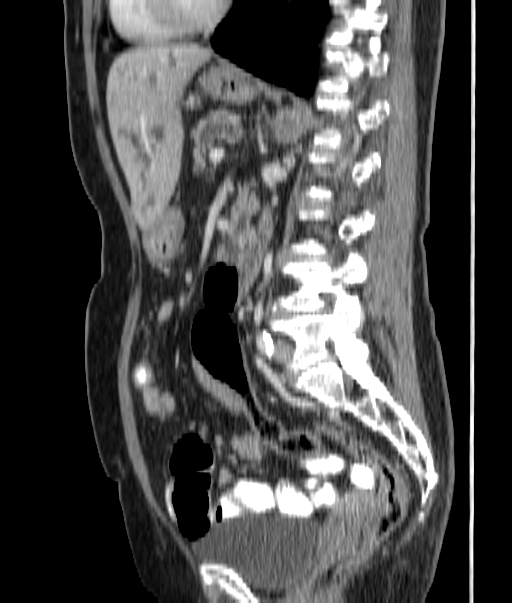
Sagittal reformat of a CT, soft-tissue window (W 400, L 50).
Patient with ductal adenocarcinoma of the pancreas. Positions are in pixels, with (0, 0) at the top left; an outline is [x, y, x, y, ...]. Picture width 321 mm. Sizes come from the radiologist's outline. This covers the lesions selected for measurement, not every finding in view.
Mass in the pancreas: 23 mm in long axis; outline [235, 230, 239, 230, 241, 232, 237, 235, 236, 237, 239, 240, 240, 242, 243, 244, 245, 246, 240, 250, 241, 257, 239, 261, 237, 262, 224, 262, 222, 261, 221, 256, 221, 250, 218, 247, 218, 245, 221, 242, 221, 236, 222, 235, 228, 235, 231, 234]. The picture shows a mass in the left adrenal gland, 25 mm in long axis; outline [289, 110, 302, 110, 305, 111, 306, 115, 308, 132, 297, 142, 290, 142, 288, 140, 280, 138, 270, 131, 279, 116].